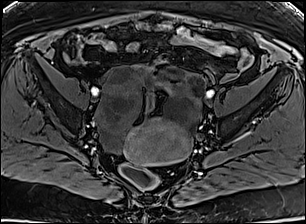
Picture 1: Post-contrast fat-suppressed T1-weighted MRI, axial slice.
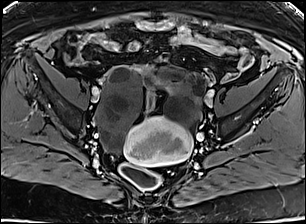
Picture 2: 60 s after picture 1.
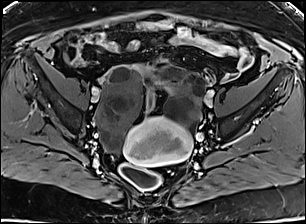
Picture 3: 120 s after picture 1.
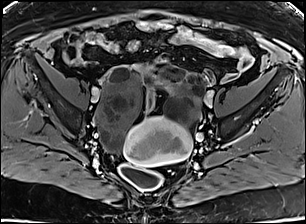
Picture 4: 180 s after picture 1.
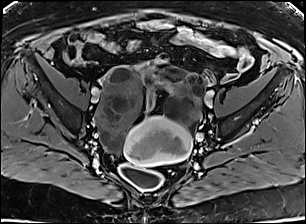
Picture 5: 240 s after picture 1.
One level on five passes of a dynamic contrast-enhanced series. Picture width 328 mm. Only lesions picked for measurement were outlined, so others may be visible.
A right ovarian mass is seen (95 × 48 mm). Tumor in the uterus: 67 mm in long axis. The picture shows a left ovarian lesion, 69 mm in long axis.
Compared with picture 1, the right ovarian mass has a signal of 1.1× on picture 2, 1.2× on picture 3, 1.2× on picture 4 and 1.2× on picture 5.
Tissue diagnosis of the tumor in the uterus: endometrioid adenocarcinoma of the endometrium.